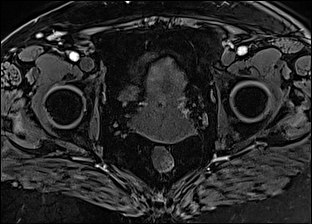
Picture 1: Post-contrast fat-suppressed T1-weighted MRI, axial slice.
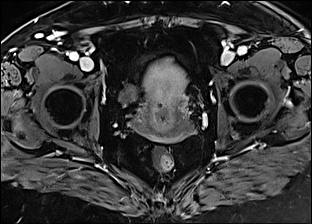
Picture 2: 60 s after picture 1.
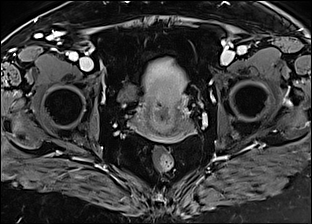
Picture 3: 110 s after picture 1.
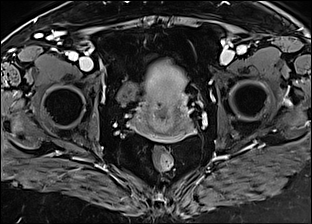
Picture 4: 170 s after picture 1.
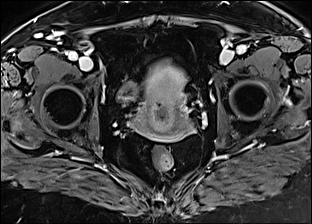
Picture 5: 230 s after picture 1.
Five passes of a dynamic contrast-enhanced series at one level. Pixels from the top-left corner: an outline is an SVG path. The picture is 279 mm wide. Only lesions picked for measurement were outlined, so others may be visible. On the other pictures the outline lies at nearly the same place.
- Uterus (wall and tumor together): 67 mm in long axis; outline M164 59L172 61L184 71L185 83L171 126L168 131L159 133L151 129L149 122L145 80L148 69Z
Compared with picture 1, the uterus (wall and tumor together) has a signal of 1.9× on picture 2, 2.1× on picture 3, 2.1× on picture 4 and 2.1× on picture 5.
Pathology of the tumor in the uterus: endometrioid endometrial carcinoma.